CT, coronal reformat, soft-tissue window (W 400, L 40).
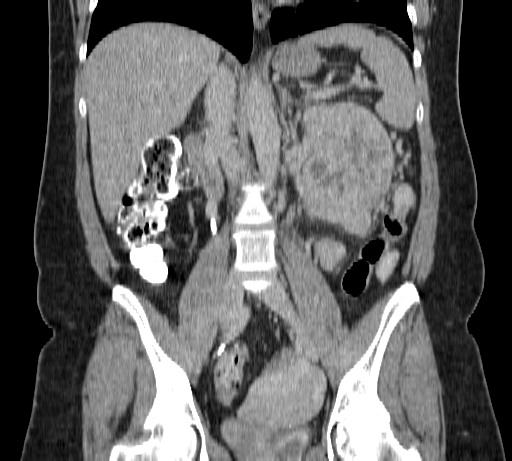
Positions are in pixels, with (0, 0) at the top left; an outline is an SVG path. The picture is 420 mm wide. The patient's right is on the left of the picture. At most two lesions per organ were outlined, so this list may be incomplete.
FINDINGS: A mass in the left kidney is seen (11.0 cm in long axis, about 80 HU); outline M340 102H355L367 107L375 114L391 144L390 186L380 207L370 210V222L364 233H349L338 222L318 219L310 214L294 185L312 155L304 137L306 125L325 107Z.
IMPRESSION: Pathology of the mass in the left kidney: clear cell renal cell carcinoma.